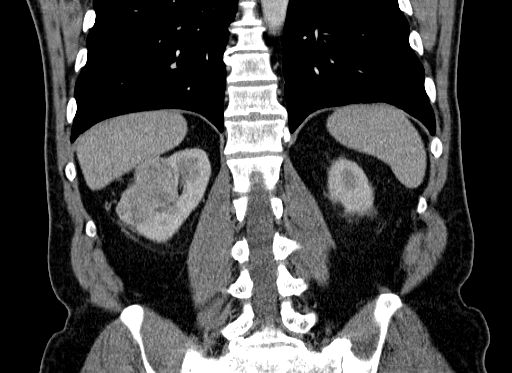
Venous-phase CT, coronal reformat, soft-tissue window.
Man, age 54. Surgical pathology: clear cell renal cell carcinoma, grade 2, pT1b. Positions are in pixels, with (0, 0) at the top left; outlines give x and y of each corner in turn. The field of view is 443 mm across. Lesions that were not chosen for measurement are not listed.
Measured lesion:
- Mass in the right kidney: 66 mm in long axis; <outline>150 157 162 157 174 173 177 183 176 199 168 203 166 207 156 210 156 214 143 223 135 225 123 222 117 214 117 205 122 193 133 184 138 164</outline>